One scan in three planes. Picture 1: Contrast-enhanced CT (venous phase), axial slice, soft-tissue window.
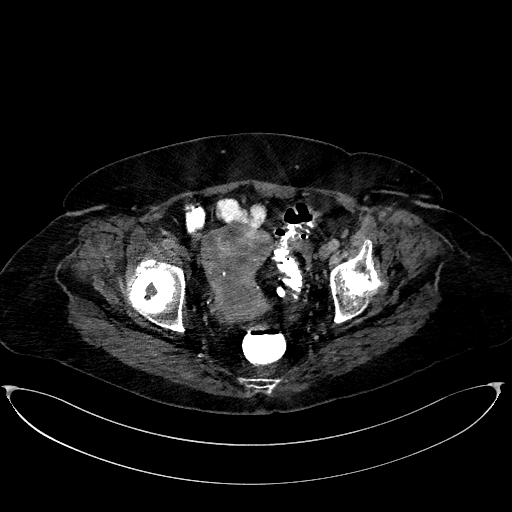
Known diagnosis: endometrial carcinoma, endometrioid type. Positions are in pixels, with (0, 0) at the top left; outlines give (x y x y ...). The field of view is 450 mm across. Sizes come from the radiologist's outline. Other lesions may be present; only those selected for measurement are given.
- Uterus (wall and tumor together): 8.8 × 6.5 cm; outline (231 223 243 223 266 233 273 242 270 254 254 277 255 284 267 304 267 310 248 321 233 321 223 317 202 262 201 243 204 235)
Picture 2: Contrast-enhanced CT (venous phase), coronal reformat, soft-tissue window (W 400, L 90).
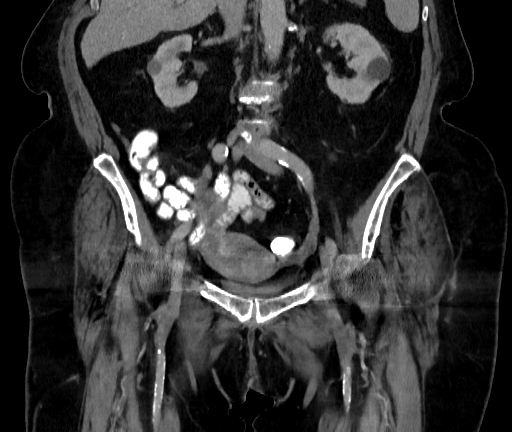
- Uterus (wall and tumor together): 7.5 cm in long axis; outline (238 232 271 251 278 269 262 281 236 281 213 269 203 258 197 244 216 234)
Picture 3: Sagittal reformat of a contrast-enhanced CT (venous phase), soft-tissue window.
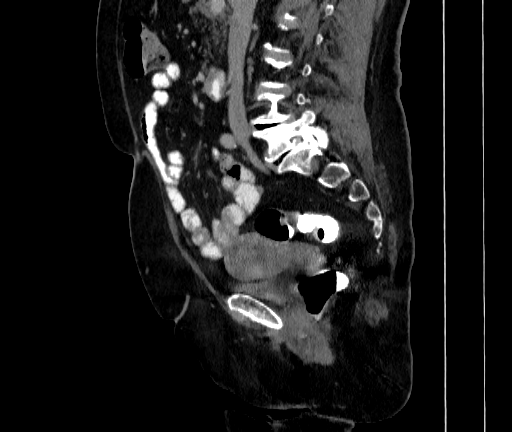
- Uterus (wall and tumor together): 8.7 × 4.4 cm; outline (247 232 256 232 269 241 313 244 321 253 307 260 305 264 287 268 278 273 276 277 242 281 226 269 223 245)
In three dimensions the uterus (wall and tumor together) is 8.9 × 6.9 cm across and 4.5 cm from top to bottom, with a volume near 100 mL.